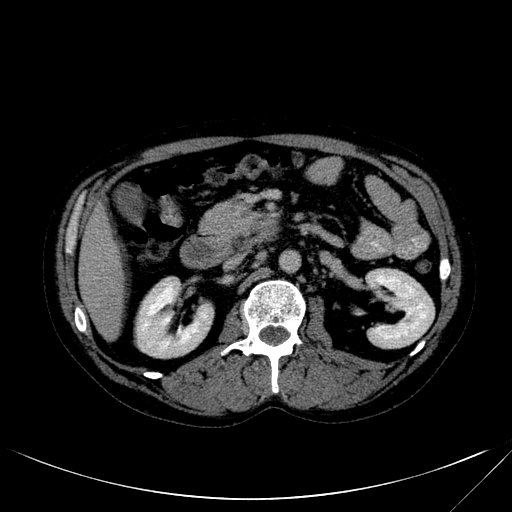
Picture 1: Axial slice of a contrast-enhanced CT, soft-tissue window (W 300, L 70).
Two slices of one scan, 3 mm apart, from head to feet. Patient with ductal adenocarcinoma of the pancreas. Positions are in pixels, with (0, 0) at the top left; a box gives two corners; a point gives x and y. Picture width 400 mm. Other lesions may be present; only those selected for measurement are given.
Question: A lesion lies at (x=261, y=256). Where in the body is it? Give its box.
Answer: Retroperitoneal lymph node, 11 × 10 mm, averaging 70 HU; box x1=255 y1=250 x2=266 y2=262.
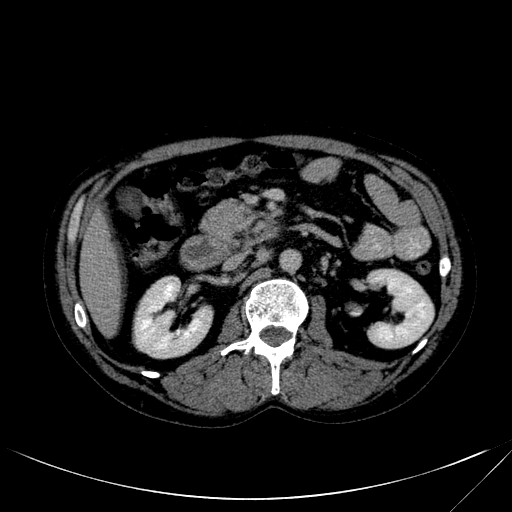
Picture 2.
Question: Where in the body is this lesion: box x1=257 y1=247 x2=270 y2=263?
Answer: Retroperitoneal lymph node, 12 mm in short axis, averaging 75 HU.